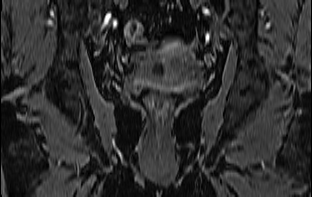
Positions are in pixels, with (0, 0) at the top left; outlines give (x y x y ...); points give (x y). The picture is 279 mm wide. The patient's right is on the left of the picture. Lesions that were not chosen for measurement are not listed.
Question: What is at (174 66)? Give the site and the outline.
Answer: Tumor-bearing uterus, 57 mm in long axis; outline (165 40 185 43 196 68 195 77 190 80 140 80 133 77 136 59 160 53 160 47).
The tumor in the uterus proved to be endometrioid adenocarcinoma of the endometrium.
Coronal reformat of a post-contrast fat-suppressed T1-weighted MRI.